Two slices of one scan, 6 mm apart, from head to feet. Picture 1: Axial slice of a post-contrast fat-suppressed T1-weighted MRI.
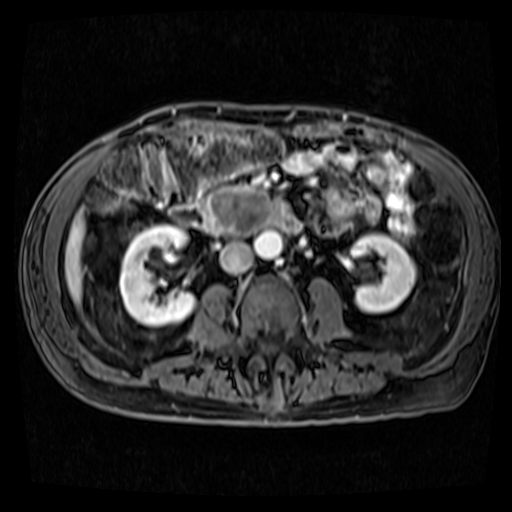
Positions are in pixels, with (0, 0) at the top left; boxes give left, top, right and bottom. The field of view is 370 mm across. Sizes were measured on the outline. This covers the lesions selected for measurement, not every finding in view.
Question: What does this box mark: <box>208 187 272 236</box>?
Answer: Tumor in the pancreas, 49 mm in long axis.
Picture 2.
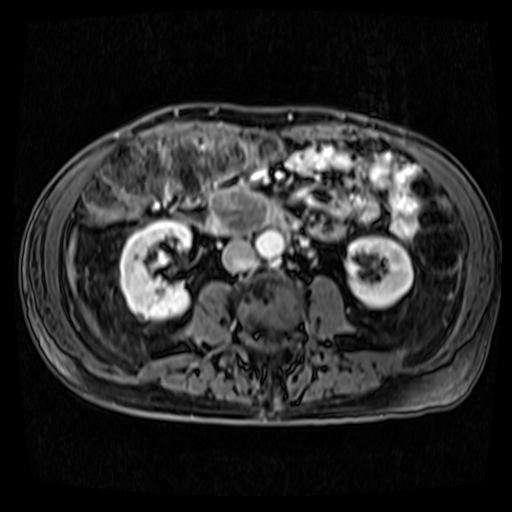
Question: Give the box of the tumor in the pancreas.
Answer: <box>209 187 271 234</box>, 47 × 36 mm.